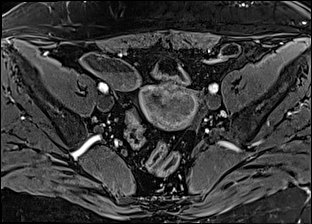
Picture 1: Post-contrast fat-suppressed T1-weighted MRI, axial slice.
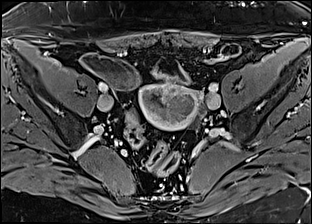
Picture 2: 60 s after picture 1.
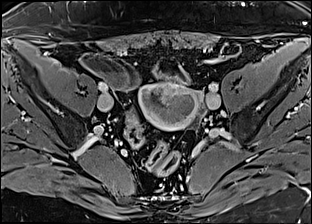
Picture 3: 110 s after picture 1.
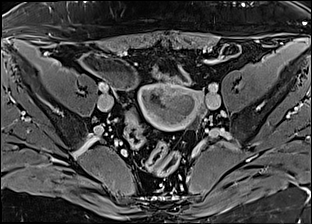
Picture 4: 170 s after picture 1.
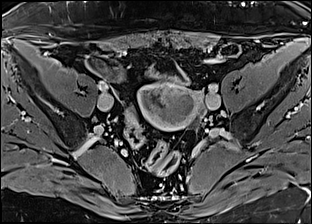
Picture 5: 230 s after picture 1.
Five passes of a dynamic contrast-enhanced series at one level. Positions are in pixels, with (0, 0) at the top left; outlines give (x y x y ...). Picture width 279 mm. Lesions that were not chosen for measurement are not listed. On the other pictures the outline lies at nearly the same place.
- Tumor-bearing uterus: 56 × 42 mm; outline (155 83 174 84 194 91 198 98 196 113 190 123 182 128 167 130 150 123 142 112 137 98 139 89)
Compared with picture 1, the tumor-bearing uterus has a signal of 1.2× on picture 2, 1.2× on picture 3, 1.2× on picture 4 and 1.2× on picture 5.
Tissue diagnosis of the tumor in the uterus: endometrioid adenocarcinoma of the endometrium.